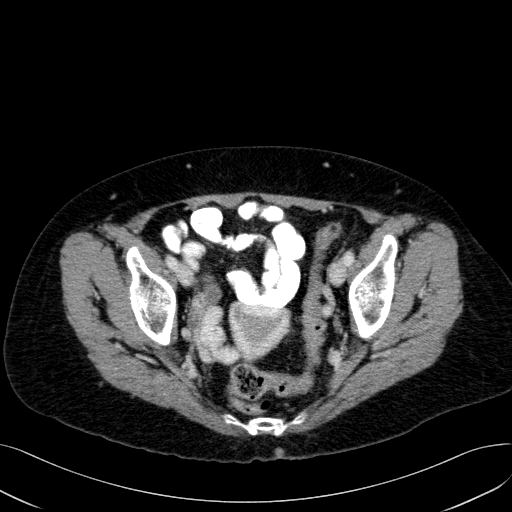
Axial slice of a CT, soft-tissue window (W 350, L 50).
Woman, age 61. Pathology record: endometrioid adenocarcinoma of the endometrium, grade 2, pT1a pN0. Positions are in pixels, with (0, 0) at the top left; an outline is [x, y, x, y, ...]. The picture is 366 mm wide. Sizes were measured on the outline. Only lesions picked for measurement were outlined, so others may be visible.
The picture shows the outlined region in the uterus, 47 × 43 mm, averaging 115 HU; outline [241, 303, 288, 310, 289, 325, 280, 341, 251, 361, 244, 359, 230, 332, 230, 305].